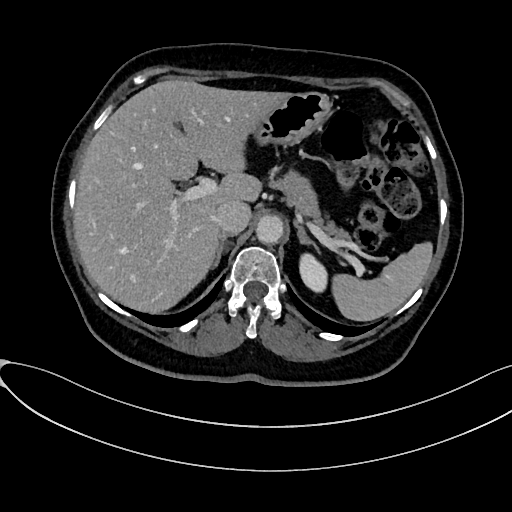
Picture 1: Axial slice of a venous-phase CT, soft-tissue window (W 450, L 110).
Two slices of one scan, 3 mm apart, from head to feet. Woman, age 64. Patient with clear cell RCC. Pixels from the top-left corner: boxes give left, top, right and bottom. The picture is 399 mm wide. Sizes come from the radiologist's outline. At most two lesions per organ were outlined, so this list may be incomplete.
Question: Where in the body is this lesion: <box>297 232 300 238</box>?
Answer: Edge of the lesion in the left adrenal gland, 5 × 3 mm.
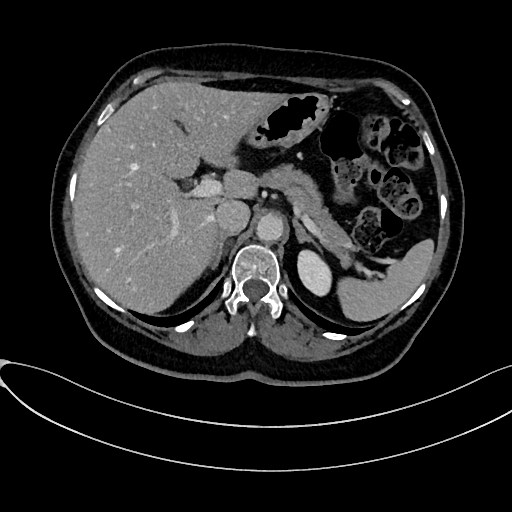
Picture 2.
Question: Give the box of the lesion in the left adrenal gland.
Answer: <box>295 230 300 237</box>, 6 × 4 mm.